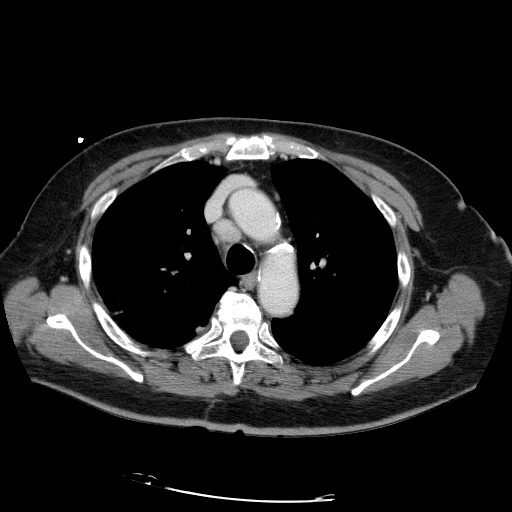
Axial slice of a contrast-enhanced CT through the chest, soft-tissue window (W 350, L 50), mean of 3 thin slices.
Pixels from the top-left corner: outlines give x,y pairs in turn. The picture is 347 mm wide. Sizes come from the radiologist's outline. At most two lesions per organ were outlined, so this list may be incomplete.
[{"finding": "mediastinal lymph node", "details": "20 × 18 mm, about 110 HU", "outline": "(220,219,228,219,238,228,240,232,240,237,239,240,231,242,221,242,215,243,212,237,213,226,216,221)"}]